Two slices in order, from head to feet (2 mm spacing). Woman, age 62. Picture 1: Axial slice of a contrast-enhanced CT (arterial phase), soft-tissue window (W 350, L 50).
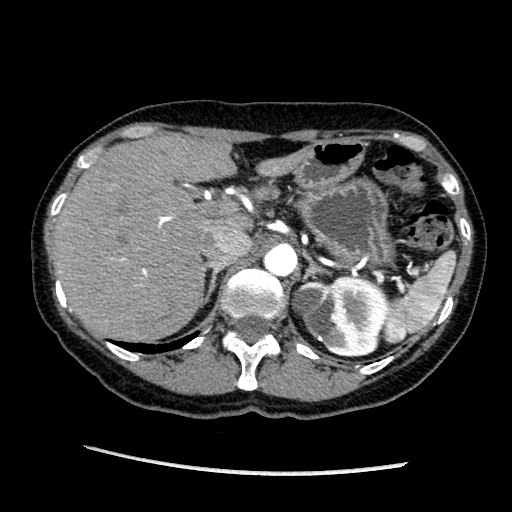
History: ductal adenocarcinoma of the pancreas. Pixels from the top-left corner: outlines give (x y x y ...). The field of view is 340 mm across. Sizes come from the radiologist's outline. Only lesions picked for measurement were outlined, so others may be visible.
The edge of the mass in the body of the pancreas is seen (1.8 cm in long axis); outline (260 187 272 187 280 190 280 196 275 200 266 200 256 196 254 194 254 191 255 189).
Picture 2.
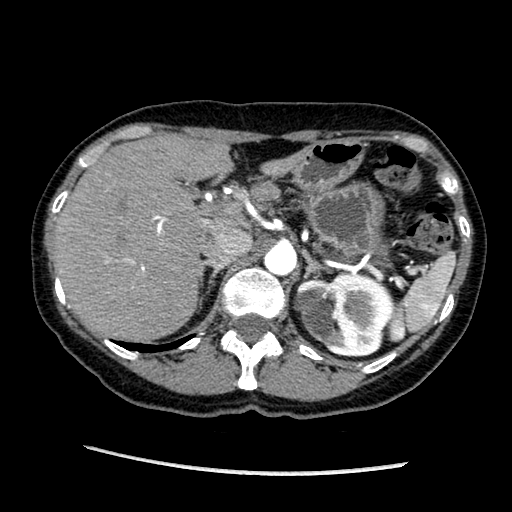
The picture shows a mass in the body of the pancreas, 2.0 cm in long axis, about 70 HU; outline (270 183 280 189 280 194 276 202 266 205 253 197 251 193 251 188 255 184).